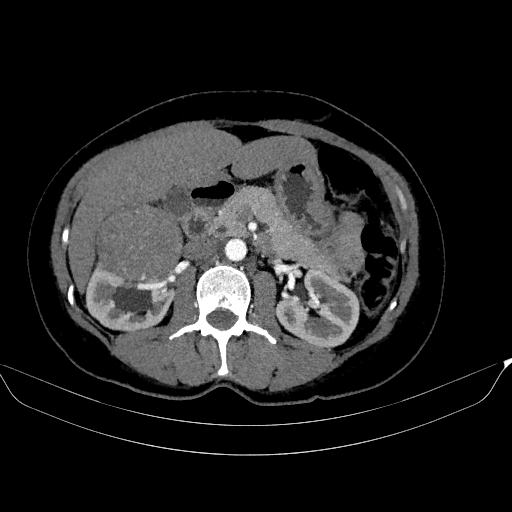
Axial slice of an arterial-phase CT, soft-tissue window (W 300, L 70).
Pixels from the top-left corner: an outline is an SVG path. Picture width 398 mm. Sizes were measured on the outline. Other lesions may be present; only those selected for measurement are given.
Measured lesion: Mass in the right kidney: 68 × 60 mm, about 55 HU; outline M147 205L167 213L178 222L182 233L181 249L176 262L163 276L147 281L127 279L110 270L99 257L96 248L99 227L105 217L119 208Z.
The mass in the right kidney proved to be renal cell carcinoma of the clear cell type.